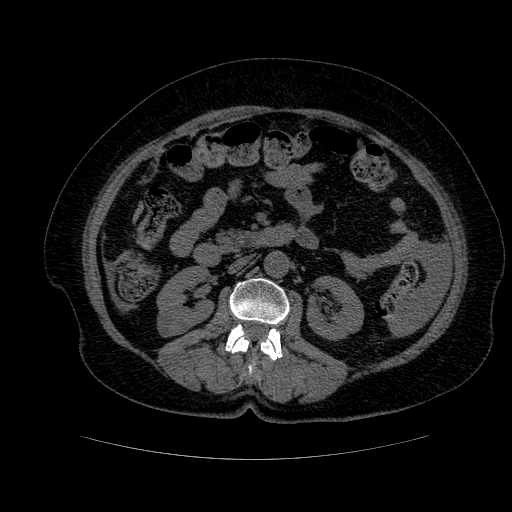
Picture 1: Axial slice of a CT without IV contrast, soft-tissue window (W 400, L 90).
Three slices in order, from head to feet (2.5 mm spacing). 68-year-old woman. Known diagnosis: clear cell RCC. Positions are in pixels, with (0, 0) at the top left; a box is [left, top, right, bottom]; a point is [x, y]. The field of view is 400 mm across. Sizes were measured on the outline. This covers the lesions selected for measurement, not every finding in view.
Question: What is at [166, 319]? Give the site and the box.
Answer: Outlined region in the right kidney; box [157, 310, 185, 334].
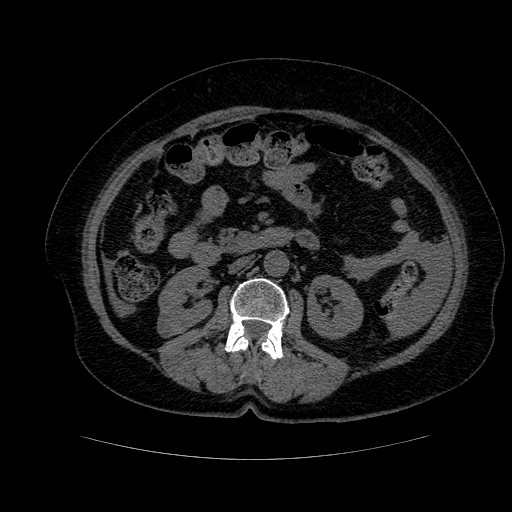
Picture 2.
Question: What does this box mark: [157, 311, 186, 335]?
Answer: Outlined region in the right kidney.
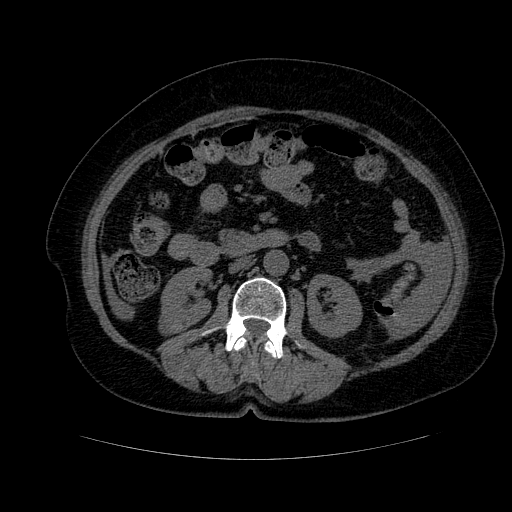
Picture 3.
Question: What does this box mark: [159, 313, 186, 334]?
Answer: Outlined region in the right kidney.